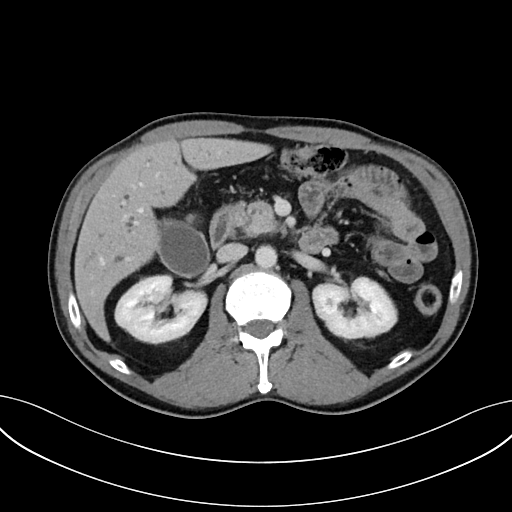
Picture 1: Axial slice of a contrast-enhanced CT, soft-tissue window.
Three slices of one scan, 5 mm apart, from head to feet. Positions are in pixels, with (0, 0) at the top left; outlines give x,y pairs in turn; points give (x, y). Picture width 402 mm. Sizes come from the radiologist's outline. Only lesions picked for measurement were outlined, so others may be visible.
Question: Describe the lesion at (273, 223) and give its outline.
Answer: Mass in the head of the pancreas, 15 × 14 mm; outline (264,215,271,215,276,218,276,227,273,230,265,231,261,228,260,221).
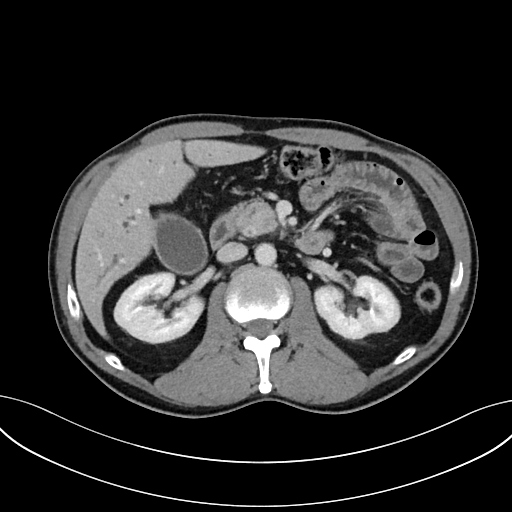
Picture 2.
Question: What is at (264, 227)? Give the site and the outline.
Answer: Mass in the head of the pancreas, 21 × 17 mm; outline (263,211,273,211,275,214,276,222,275,228,271,231,264,233,257,232,254,226,255,217).
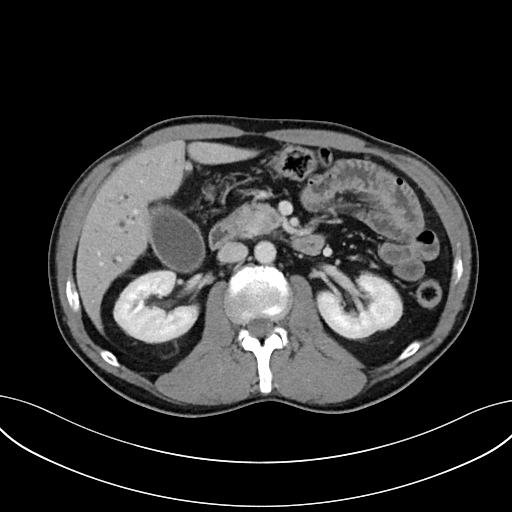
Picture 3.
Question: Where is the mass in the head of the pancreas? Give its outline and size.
Answer: Outline (271,209,276,211,280,220,274,231,265,234,259,230,258,222,265,212), 21 × 16 mm.
Tissue diagnosis of the mass in the head of the pancreas: pancreatic ductal adenocarcinoma.